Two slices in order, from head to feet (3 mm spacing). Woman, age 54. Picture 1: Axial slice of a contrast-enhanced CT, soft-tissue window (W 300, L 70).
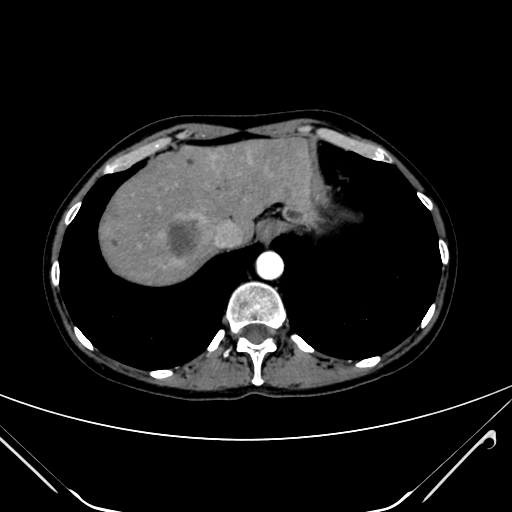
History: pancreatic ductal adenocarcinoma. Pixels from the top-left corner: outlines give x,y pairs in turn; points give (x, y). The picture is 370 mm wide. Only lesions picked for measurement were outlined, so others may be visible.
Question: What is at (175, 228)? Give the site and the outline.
Answer: Hepatic mass, 32 × 30 mm, about 40 HU; outline (176,217,184,217,196,219,200,222,202,229,202,240,198,250,193,254,182,258,177,258,170,255,166,251,163,244,163,236,166,225,170,219).
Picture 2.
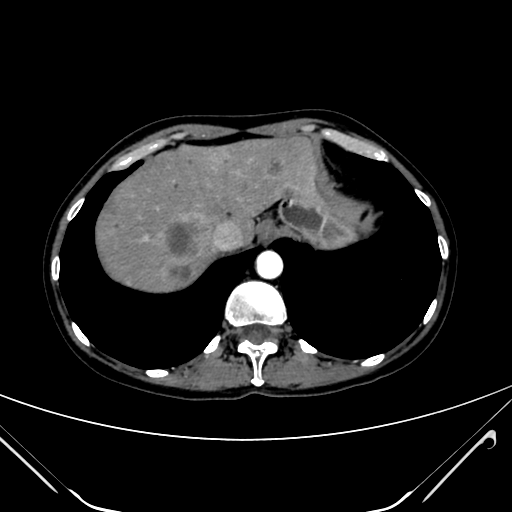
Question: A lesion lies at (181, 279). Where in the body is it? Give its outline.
Answer: Lesion in the liver, 18 × 16 mm, mean 45 HU; outline (177,262,187,263,191,268,191,275,189,280,181,284,173,283,169,279,167,274,167,270,168,267,172,264).
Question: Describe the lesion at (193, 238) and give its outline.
Answer: Hepatic mass, 31 × 29 mm, mean 45 HU; outline (184,217,190,218,198,222,200,226,202,235,201,246,195,254,190,256,174,256,167,252,164,245,163,232,172,220).